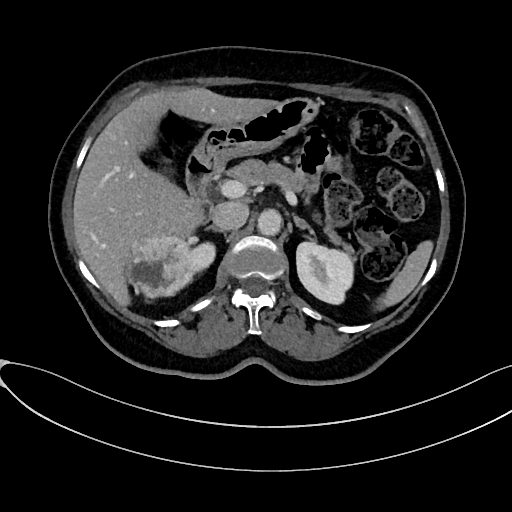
Venous-phase CT, axial slice, soft-tissue window.
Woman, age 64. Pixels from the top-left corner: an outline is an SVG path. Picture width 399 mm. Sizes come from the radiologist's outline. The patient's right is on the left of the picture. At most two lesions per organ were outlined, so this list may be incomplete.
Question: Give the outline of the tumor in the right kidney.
Answer: Outline M169 236L182 239L189 248L192 265L190 279L171 295L147 298L126 276L123 264L133 242L141 238Z, 5.5 cm in long axis.
Pathology of the tumor in the right kidney: clear cell RCC.